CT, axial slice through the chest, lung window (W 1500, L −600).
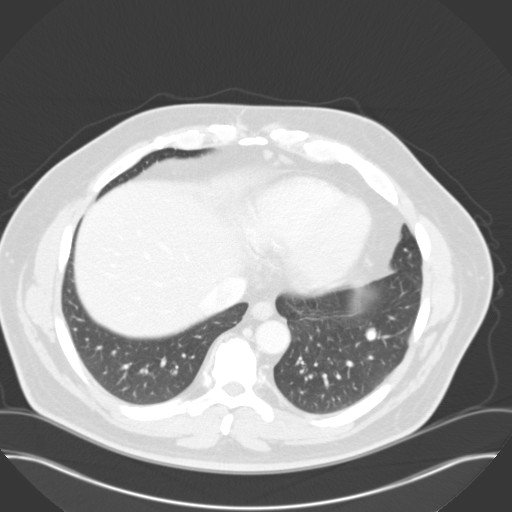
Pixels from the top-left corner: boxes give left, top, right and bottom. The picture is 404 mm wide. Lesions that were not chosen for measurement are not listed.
Measured lesion:
- Lesion in the left lung: 11 × 9 mm; <box>366 330 376 341</box>